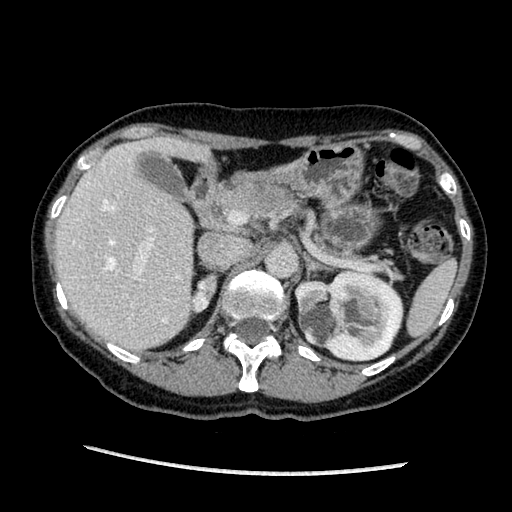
TECHNIQUE: Venous-phase CT, axial slice, soft-tissue window.
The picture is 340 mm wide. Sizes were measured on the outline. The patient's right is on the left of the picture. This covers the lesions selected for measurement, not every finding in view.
FINDINGS: The picture shows a pancreatic body mass, 3.2 × 2.0 cm.
IMPRESSION: The pancreatic body mass proved to be pancreatic ductal adenocarcinoma.